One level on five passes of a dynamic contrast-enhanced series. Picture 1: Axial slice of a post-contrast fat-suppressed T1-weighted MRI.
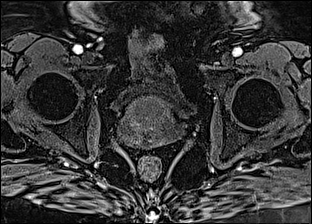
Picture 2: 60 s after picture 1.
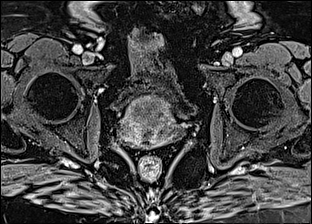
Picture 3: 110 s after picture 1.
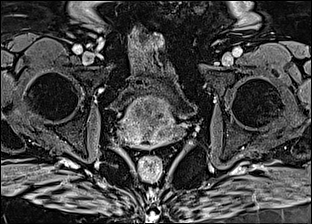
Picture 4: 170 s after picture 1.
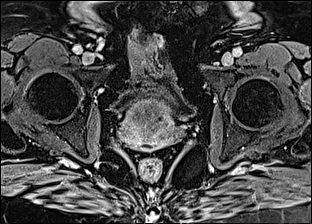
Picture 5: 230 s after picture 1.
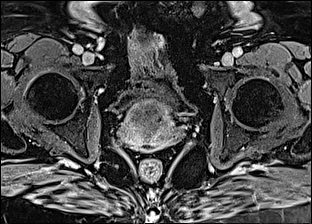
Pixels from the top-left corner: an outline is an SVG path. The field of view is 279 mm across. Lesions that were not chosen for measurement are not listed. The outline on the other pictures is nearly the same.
FINDINGS: Uterus: 6.3 × 4.8 cm; outline M144 99L168 106L176 126L184 125L186 128L184 137L177 143L151 152L131 148L118 139L117 133L127 111Z.
Signal of the uterus, relative to picture 1: 1.5× on picture 2, 1.6× on picture 3, 1.7× on picture 4 and 1.6× on picture 5.